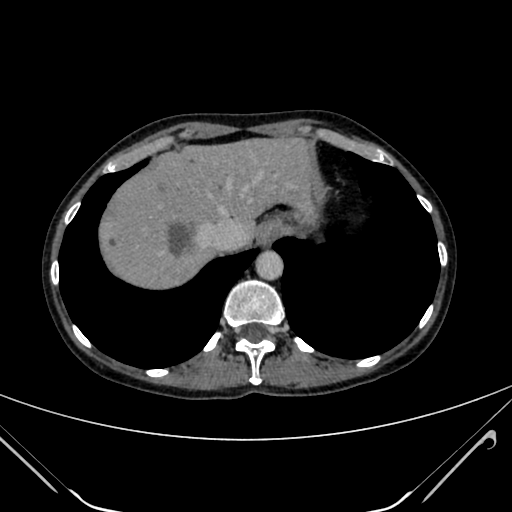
Axial slice of a contrast-enhanced CT, soft-tissue window (W 400, L 90).
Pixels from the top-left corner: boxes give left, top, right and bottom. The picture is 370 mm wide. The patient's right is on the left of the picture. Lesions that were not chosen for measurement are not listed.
- Mass in the liver: 32 mm in long axis, averaging 50 HU; <box>162 215 197 258</box>